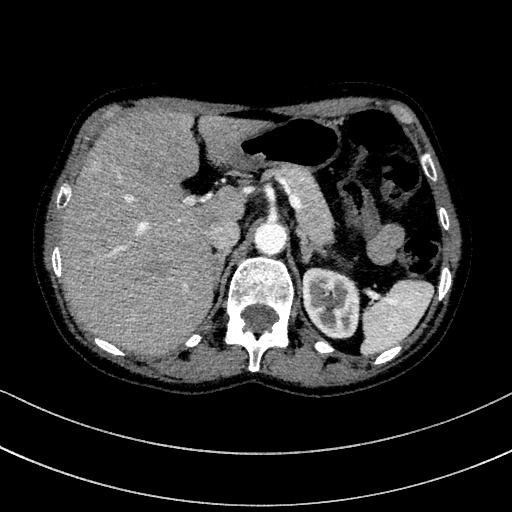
Picture 1: Axial slice of a contrast-enhanced CT, soft-tissue window (W 300, L 70).
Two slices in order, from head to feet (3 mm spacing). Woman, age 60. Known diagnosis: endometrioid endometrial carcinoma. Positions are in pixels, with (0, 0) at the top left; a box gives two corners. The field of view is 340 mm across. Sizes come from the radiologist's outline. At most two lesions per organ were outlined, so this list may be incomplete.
[{"finding": "hepatic lesion", "details": "0.9 × 0.7 cm", "box": "x1=90 y1=161 x2=100 y2=174"}]
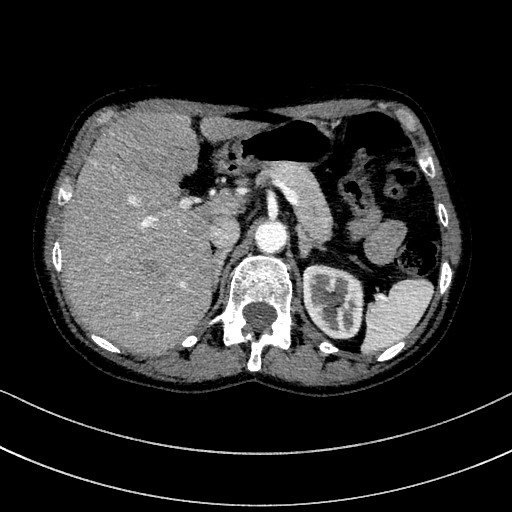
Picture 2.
[{"finding": "outer part of the hepatic lesion", "details": "0.8 × 0.6 cm", "box": "x1=91 y1=161 x2=101 y2=169"}]